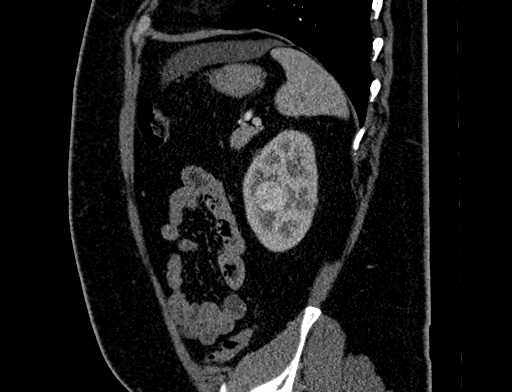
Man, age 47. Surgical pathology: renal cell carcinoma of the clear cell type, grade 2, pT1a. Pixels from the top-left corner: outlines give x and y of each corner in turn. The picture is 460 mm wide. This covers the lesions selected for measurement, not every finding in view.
FINDINGS: The picture shows a mass in the left kidney, 31 × 26 mm; <outline>266 182 272 182 278 185 286 198 281 209 273 210 262 208 255 199 253 193 258 185</outline>.
Sagittal reformat of a contrast-enhanced CT, soft-tissue window.